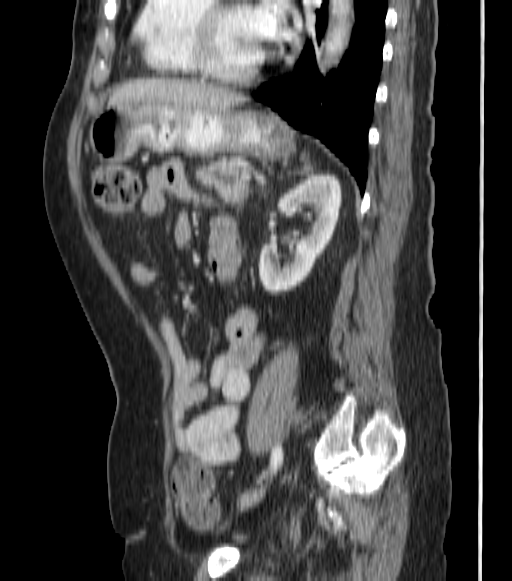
TECHNIQUE: Contrast-enhanced CT, sagittal reformat, soft-tissue window (W 400, L 40).
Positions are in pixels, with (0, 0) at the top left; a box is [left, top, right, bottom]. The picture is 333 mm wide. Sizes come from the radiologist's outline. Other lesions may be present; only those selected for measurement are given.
FINDINGS: The region outlined as the pancreatic duct is seen (21 × 11 mm); box [207, 166, 236, 188].